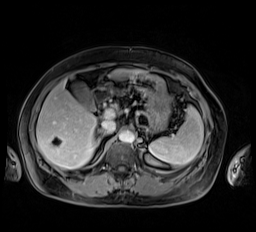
Axial slice of a post-contrast fat-suppressed T1-weighted MRI.
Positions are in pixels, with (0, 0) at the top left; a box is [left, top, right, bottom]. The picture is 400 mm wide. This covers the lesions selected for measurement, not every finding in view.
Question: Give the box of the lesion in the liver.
Answer: Box [51, 137, 62, 145], 18 × 14 mm.